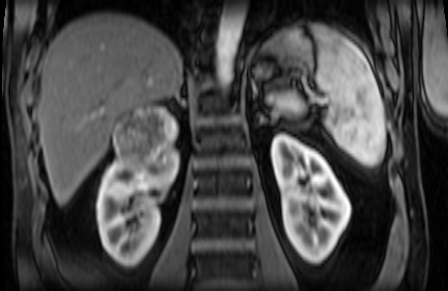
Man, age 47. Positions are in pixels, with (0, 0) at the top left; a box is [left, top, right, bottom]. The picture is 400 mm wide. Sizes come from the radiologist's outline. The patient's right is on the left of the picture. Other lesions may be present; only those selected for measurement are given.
FINDINGS: Right renal mass: 6.6 cm in long axis; box [112, 104, 178, 167].
IMPRESSION: Pathology of the right renal mass: clear cell renal cell carcinoma.
Post-contrast fat-suppressed T1-weighted MRI, coronal reformat.